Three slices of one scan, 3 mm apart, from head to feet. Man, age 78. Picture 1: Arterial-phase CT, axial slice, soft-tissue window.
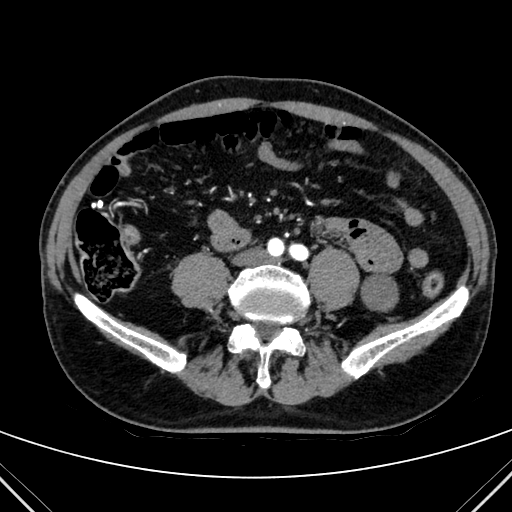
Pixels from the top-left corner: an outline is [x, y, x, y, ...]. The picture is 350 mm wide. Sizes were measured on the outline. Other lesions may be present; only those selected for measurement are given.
FINDINGS: A left renal mass is seen (28 × 26 mm); outline [375, 274, 387, 275, 395, 281, 398, 291, 398, 297, 393, 307, 388, 310, 381, 311, 372, 309, 363, 302, 361, 296, 361, 287, 363, 281, 369, 276].
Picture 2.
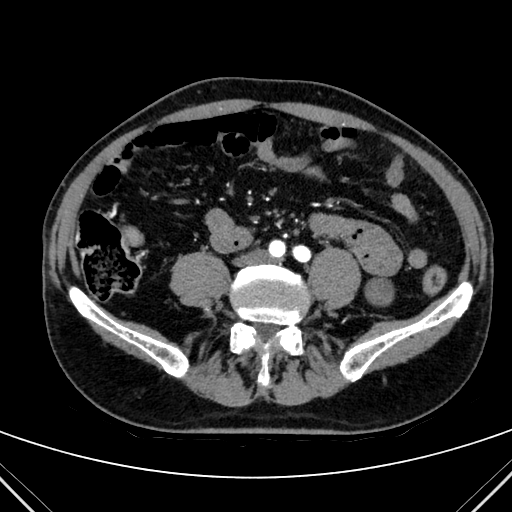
FINDINGS: A left renal mass is seen (22 mm in long axis); outline [375, 277, 381, 277, 387, 279, 392, 283, 394, 290, 394, 295, 393, 300, 388, 304, 386, 305, 377, 305, 371, 303, 367, 299, 365, 294, 365, 286, 370, 279].
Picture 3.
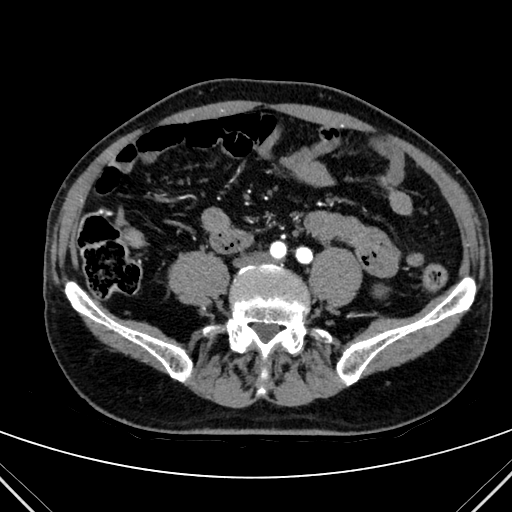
FINDINGS: The edge of the left renal mass is seen (12 × 10 mm); outline [380, 284, 386, 287, 386, 296, 382, 298, 374, 297, 372, 293, 373, 285].
IMPRESSION: Tissue diagnosis of the left renal mass: clear cell RCC.